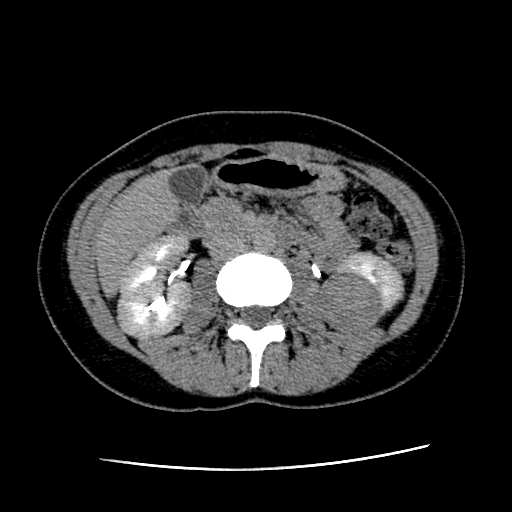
Picture 1: Delayed-phase CT, axial slice, soft-tissue window (W 300, L 70).
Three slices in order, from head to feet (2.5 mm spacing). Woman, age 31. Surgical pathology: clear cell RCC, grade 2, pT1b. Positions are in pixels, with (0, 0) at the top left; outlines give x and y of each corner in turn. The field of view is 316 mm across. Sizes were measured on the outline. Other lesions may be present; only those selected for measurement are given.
The picture shows a tumor in the left kidney, 40 mm in long axis, about 65 HU; <outline>356 272 371 279 379 287 382 309 379 317 367 329 345 332 333 328 326 320 320 305 320 293 326 279 334 274</outline>.
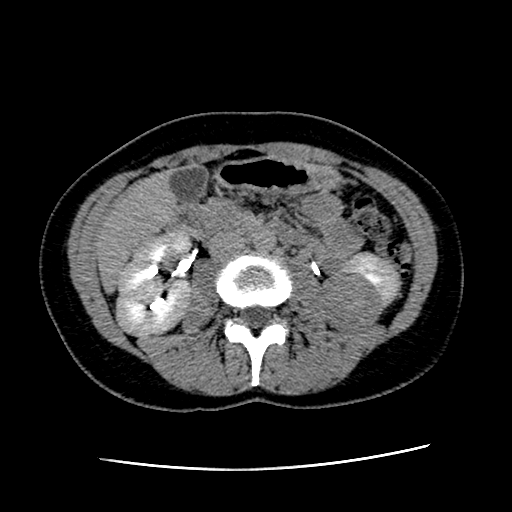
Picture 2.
Tumor in the left kidney: 40 × 37 mm, averaging 65 HU; <outline>340 272 352 272 371 280 378 288 382 302 377 319 365 328 351 331 330 324 320 299 321 288 327 278</outline>.
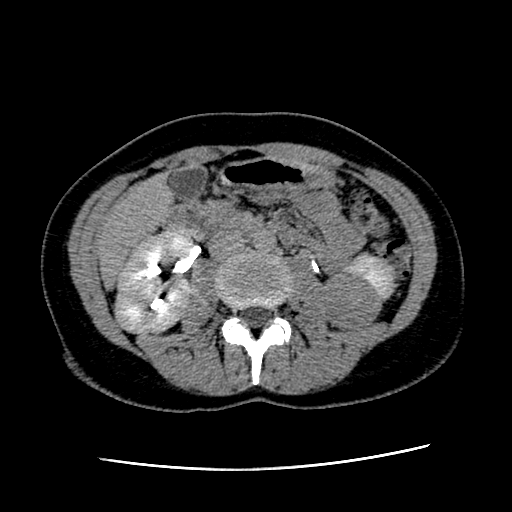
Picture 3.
A tumor in the left kidney is seen (39 × 36 mm, about 65 HU); <outline>355 273 374 283 381 303 374 321 352 329 336 327 330 323 323 310 321 296 324 283 333 274</outline>.